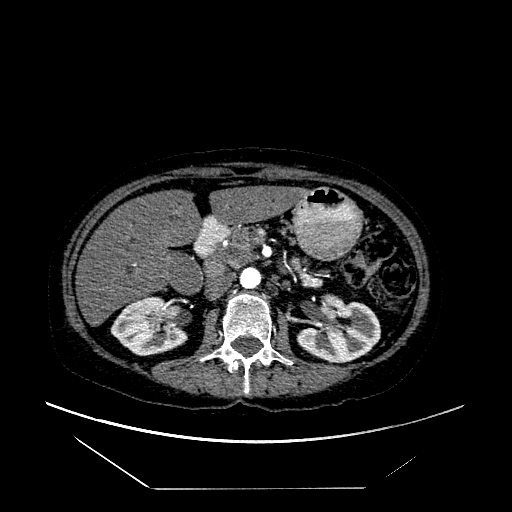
Axial slice of an arterial-phase CT, soft-tissue window (W 300, L 70).
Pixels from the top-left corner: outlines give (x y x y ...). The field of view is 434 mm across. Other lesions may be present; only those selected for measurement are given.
The picture shows a tumor in the pancreas, 34 × 28 mm, mean 55 HU; outline (238 227 244 227 246 229 249 240 254 245 255 255 254 259 246 264 235 265 223 260 221 254 222 250 230 244 232 231).